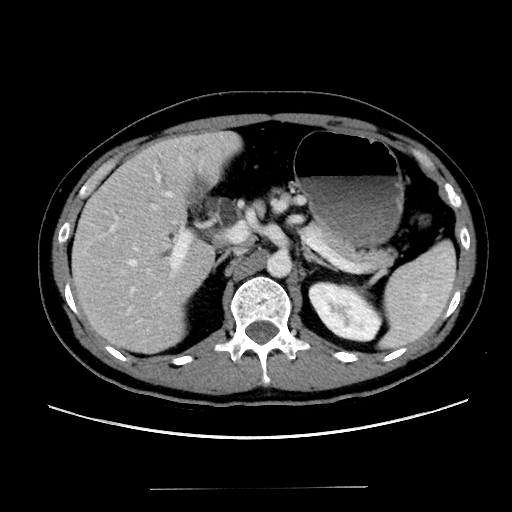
Picture 1: Axial slice of a contrast-enhanced CT, soft-tissue window (W 300, L 70).
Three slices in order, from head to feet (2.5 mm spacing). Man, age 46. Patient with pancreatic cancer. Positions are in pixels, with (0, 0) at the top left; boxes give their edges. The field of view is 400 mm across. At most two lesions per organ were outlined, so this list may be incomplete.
A perihepatic lymph node is seen (1.3 cm in short axis, about 80 HU); box (left=210, top=233, right=232, bottom=249).
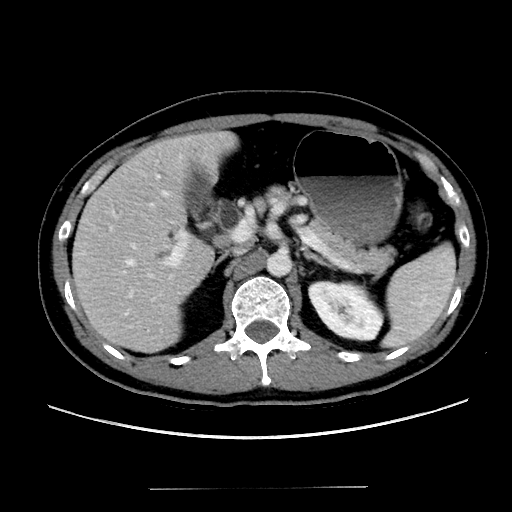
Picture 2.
A perihepatic lymph node is seen (1.7 × 1.2 cm, about 80 HU); box (left=212, top=235, right=232, bottom=249).
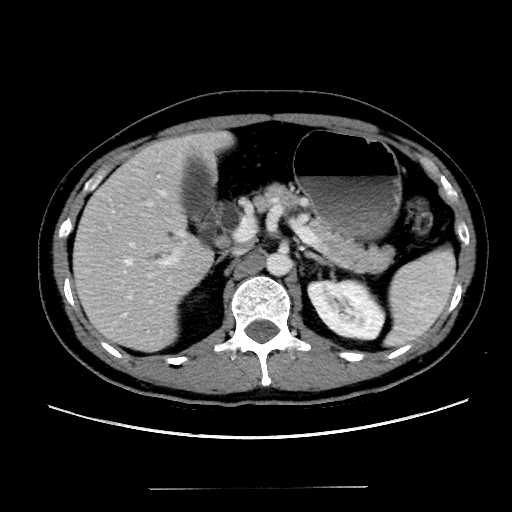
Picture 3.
A perihepatic lymph node is seen (1.1 cm in short axis, about 75 HU); box (left=213, top=236, right=232, bottom=249).